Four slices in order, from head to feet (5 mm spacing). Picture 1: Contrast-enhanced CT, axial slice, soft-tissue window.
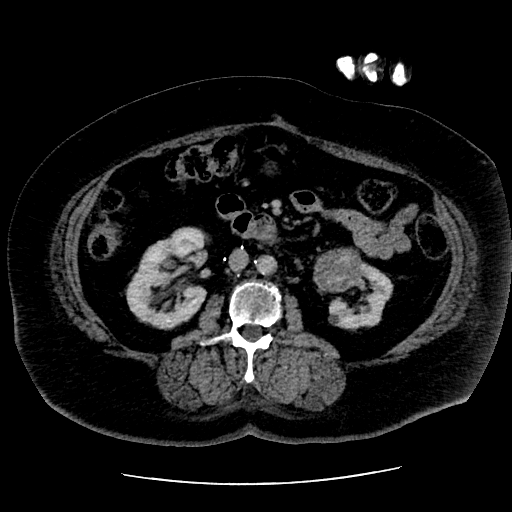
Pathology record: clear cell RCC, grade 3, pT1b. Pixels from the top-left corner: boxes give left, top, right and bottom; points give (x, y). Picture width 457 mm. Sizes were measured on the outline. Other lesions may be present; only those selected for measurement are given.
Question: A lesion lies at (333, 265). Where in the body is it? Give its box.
Answer: Mass in the left kidney, 4.8 × 3.9 cm; <box>313 247 361 292</box>.
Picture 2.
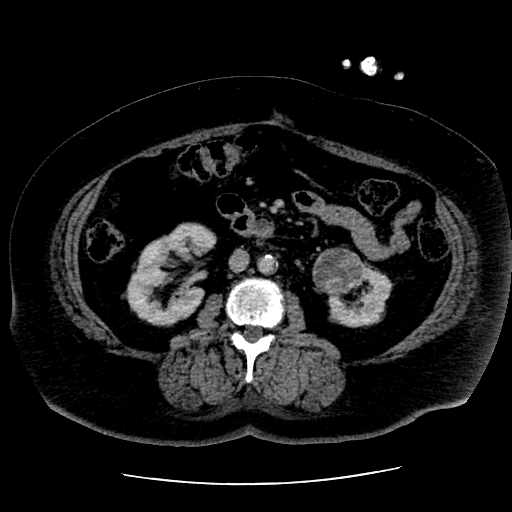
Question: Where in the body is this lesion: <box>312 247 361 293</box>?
Answer: Mass in the left kidney, 4.7 cm in long axis.
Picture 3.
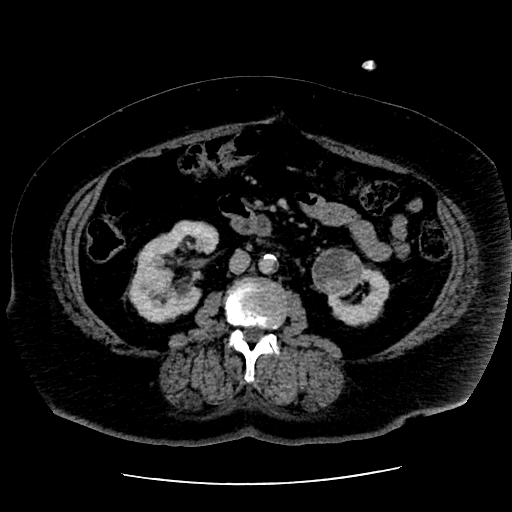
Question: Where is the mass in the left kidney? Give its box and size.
Answer: <box>312 248 362 295</box>, 4.6 cm in long axis.
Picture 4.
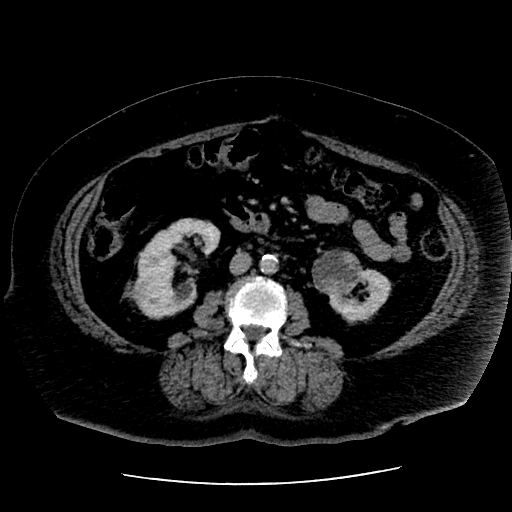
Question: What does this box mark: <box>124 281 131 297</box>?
Answer: Edge of the right renal mass, 1.5 × 0.7 cm.
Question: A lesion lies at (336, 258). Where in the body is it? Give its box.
Answer: Mass in the left kidney, 4.6 × 4.2 cm; <box>312 249 361 294</box>.